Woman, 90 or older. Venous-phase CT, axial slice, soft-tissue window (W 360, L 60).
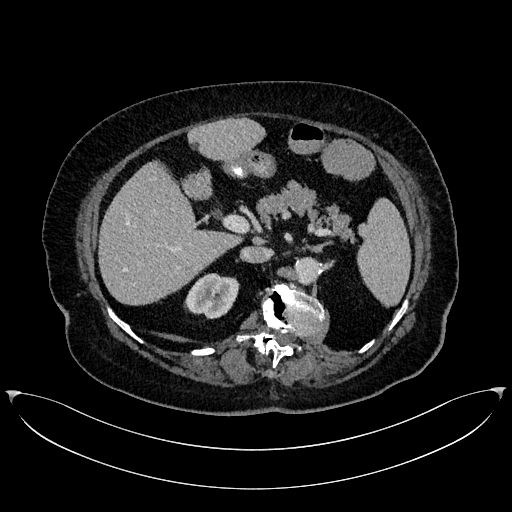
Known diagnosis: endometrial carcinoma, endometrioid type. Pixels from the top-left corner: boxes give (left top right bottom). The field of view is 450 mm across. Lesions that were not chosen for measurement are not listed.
The picture shows a lesion in the liver, 10 mm in long axis, about 0 HU; box (189 141 199 151).